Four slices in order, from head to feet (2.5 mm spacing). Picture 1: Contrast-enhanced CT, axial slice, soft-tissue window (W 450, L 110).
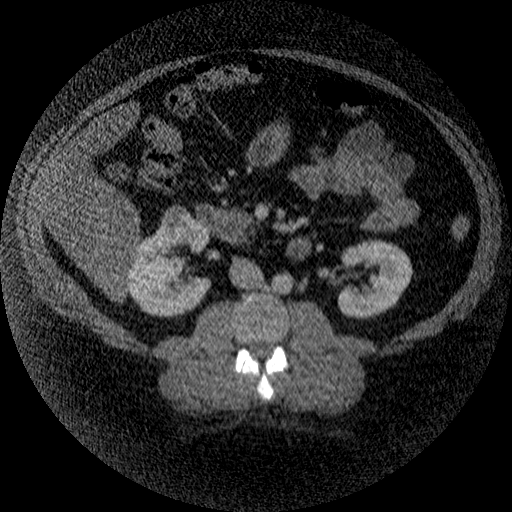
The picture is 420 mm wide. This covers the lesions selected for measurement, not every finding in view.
- Right renal lesion: 24 × 22 mm
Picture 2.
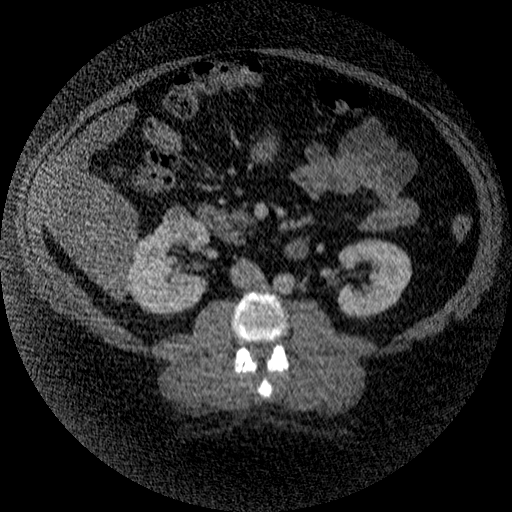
- Right renal lesion: 23 × 20 mm
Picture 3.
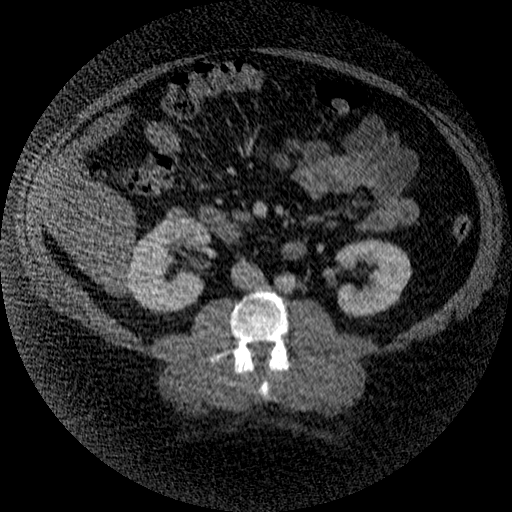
- Right renal lesion: 17 × 15 mm
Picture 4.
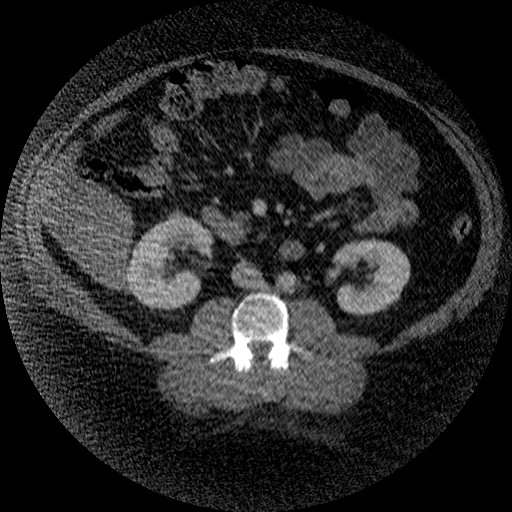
- Edge of the right renal lesion: 11 mm in long axis